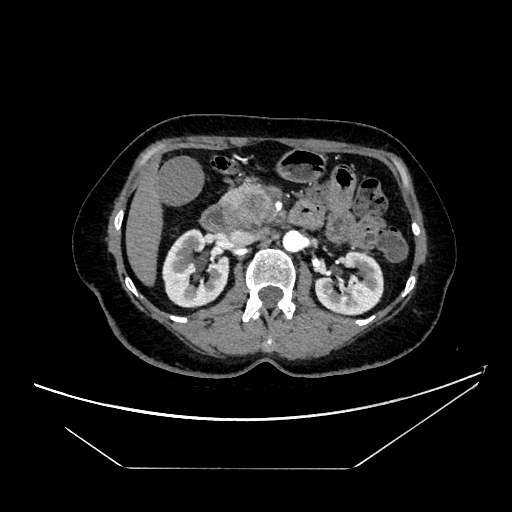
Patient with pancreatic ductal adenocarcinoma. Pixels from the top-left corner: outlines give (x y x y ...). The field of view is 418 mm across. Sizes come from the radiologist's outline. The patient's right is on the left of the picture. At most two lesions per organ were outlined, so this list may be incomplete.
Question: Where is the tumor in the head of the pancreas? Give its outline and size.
Answer: Outline (254 184 264 189 270 199 270 204 266 213 261 217 247 220 238 216 223 203 222 198 223 196 243 185), 40 mm in long axis.
Arterial-phase CT, axial slice, soft-tissue window (W 350, L 50).